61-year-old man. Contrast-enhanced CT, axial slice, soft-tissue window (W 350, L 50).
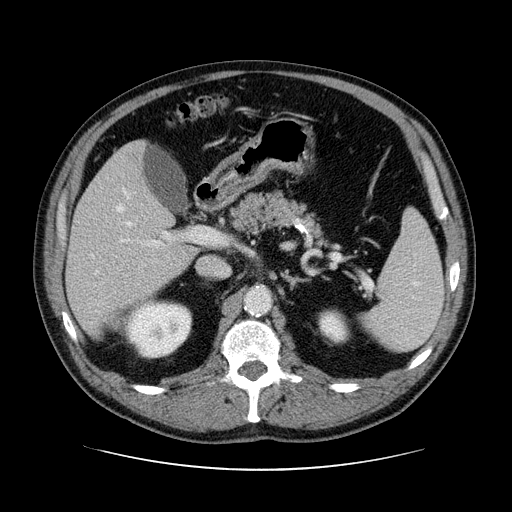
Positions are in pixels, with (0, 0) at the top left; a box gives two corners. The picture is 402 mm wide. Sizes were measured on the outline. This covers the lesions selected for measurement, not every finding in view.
Selected for measurement:
- Edge of the right renal mass: 11 × 10 mm; box x1=108 y1=317 x2=120 y2=328